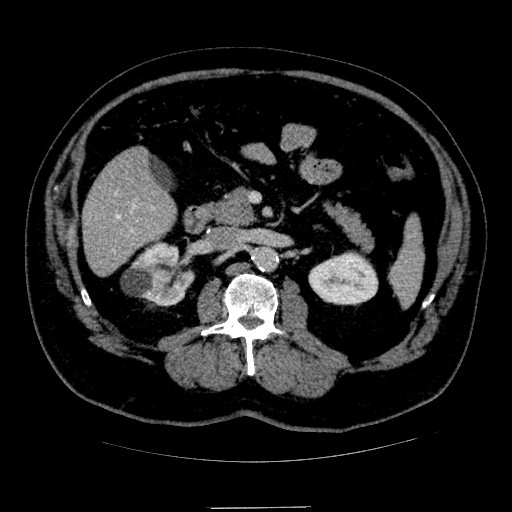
Picture 1: Contrast-enhanced CT, axial slice, soft-tissue window (W 300, L 70).
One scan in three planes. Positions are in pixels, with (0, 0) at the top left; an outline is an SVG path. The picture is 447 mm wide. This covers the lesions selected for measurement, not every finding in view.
- Right renal mass: 31 mm in long axis, about 20 HU; outline M134 267L149 269L152 274L153 283L151 289L141 295L131 296L125 294L120 287V277L124 270Z
- Region outlined for the mass in the right kidney: outline M162 268L168 271L170 277L169 282L164 286L155 285L153 269Z
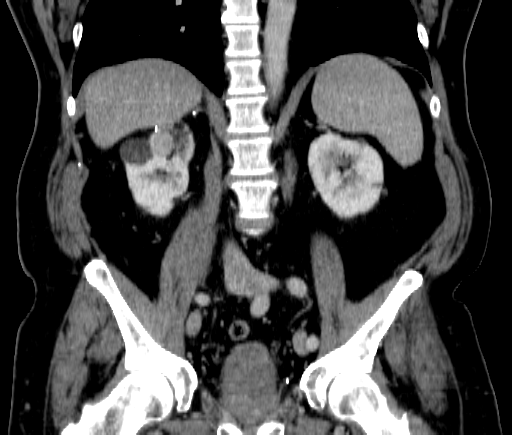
Picture 2: Coronal reformat of a contrast-enhanced CT, soft-tissue window (W 300, L 70).
- Right renal mass: 30 × 27 mm, averaging 15 HU; outline M143 137L148 141L152 155L151 159L146 165H131L122 159L120 149L121 144L126 138Z
- Region outlined for the mass in the right kidney: outline M158 132H169L172 138V150L164 159H155L150 145V138Z
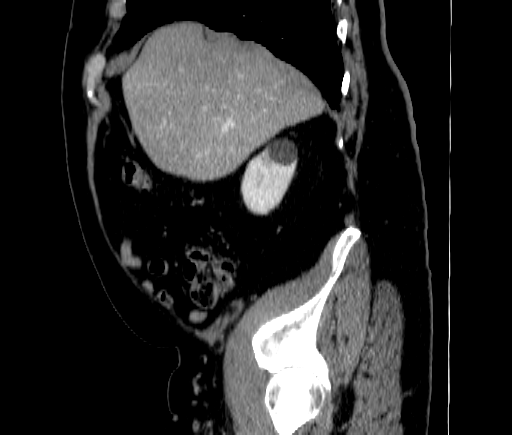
Picture 3: Sagittal reformat of a contrast-enhanced CT, soft-tissue window (W 300, L 70).
- Right renal mass: 29 × 24 mm, averaging 15 HU; outline M283 137L292 140L296 153L292 165H277L270 159L267 153V145L272 138Z
Over the whole scan the right renal mass measures 31 × 26 × 25 mm (long axis, short axis, height), about 11 mL.
Tissue diagnosis of the mass in the right kidney: clear cell renal cell carcinoma.